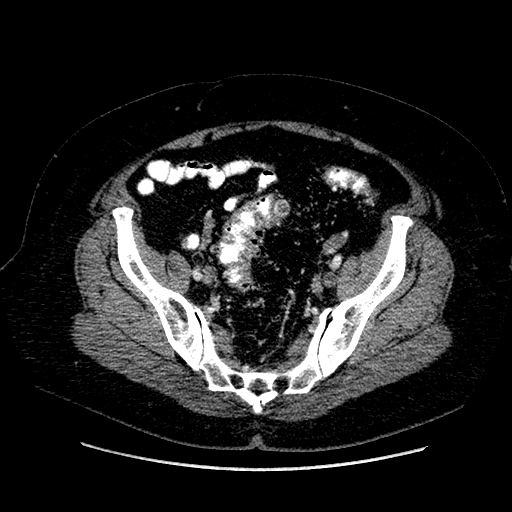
Picture 1: Axial slice of a contrast-enhanced CT, soft-tissue window (W 300, L 70).
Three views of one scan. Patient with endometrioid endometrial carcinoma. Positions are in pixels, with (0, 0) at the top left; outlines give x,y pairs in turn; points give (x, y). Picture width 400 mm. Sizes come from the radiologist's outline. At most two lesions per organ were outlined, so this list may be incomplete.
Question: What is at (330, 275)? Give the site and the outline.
Answer: Left pelvic lymph node, 13 × 11 mm, averaging 35 HU; outline (327,272,332,272,335,274,336,281,333,286,326,287,323,283,323,276).
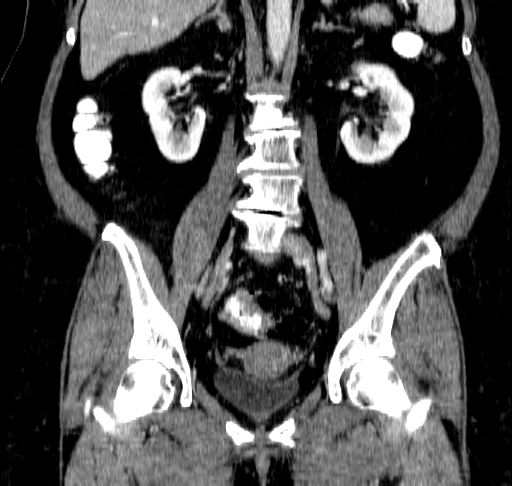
Picture 2: Coronal reformat of a contrast-enhanced CT, soft-tissue window (W 300, L 70).
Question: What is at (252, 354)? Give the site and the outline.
Answer: Region outlined for the tumor in the uterus; outline (257,342,277,342,279,350,285,362,279,365,283,372,277,376,255,376,252,373,249,365,246,363,246,358,238,353,239,349,249,348).
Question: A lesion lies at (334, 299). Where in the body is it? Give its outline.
Answer: Left pelvic lymph node, 12 × 10 mm, mean 55 HU; outline (330,291,335,295,336,300,333,303,327,303,325,302,322,295).
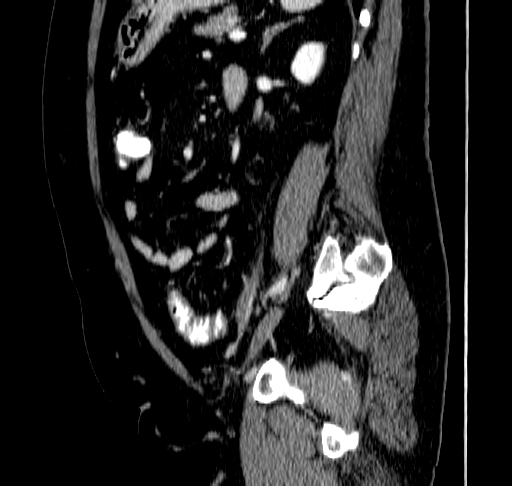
Picture 3: Contrast-enhanced CT, sagittal reformat, soft-tissue window (W 300, L 70).
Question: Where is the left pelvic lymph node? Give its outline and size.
Answer: Outline (286,288,289,288,290,293,286,302,277,303,272,299), 16 × 9 mm, averaging 50 HU.
Whole left pelvic lymph node: 13 × 11 × 12 mm (long axis, short axis, height); volume about 0.8 mL.